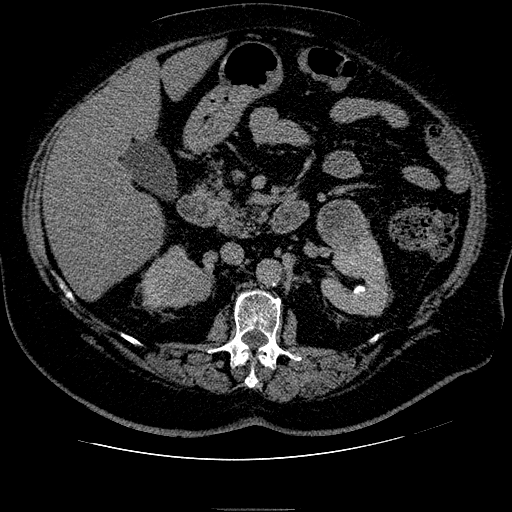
Axial slice of a delayed-phase CT, soft-tissue window.
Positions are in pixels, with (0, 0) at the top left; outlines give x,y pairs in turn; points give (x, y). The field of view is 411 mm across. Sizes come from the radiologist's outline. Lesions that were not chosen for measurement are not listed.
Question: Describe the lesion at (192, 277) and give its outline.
Answer: Tumor in the right kidney, 50 × 41 mm; outline (174,248,182,249,189,262,207,275,211,284,211,290,205,299,178,308,170,308,161,304,154,285,154,271,158,260,163,253).
The tumor in the right kidney proved to be clear cell RCC.